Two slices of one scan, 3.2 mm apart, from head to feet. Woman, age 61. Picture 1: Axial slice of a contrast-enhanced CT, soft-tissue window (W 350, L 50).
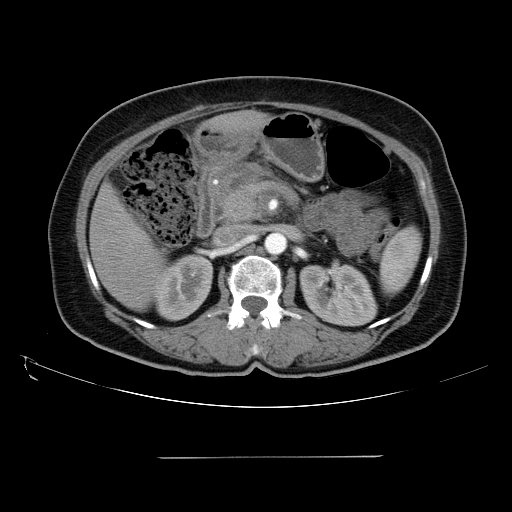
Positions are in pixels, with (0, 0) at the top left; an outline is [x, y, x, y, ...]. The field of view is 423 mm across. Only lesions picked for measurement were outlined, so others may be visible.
Measured lesion: The edge of the mass in the head of the pancreas is seen (4.9 × 2.2 cm); outline [239, 163, 252, 163, 262, 166, 265, 171, 253, 184, 238, 188, 227, 199, 224, 211, 221, 210, 216, 200, 215, 182, 218, 174].
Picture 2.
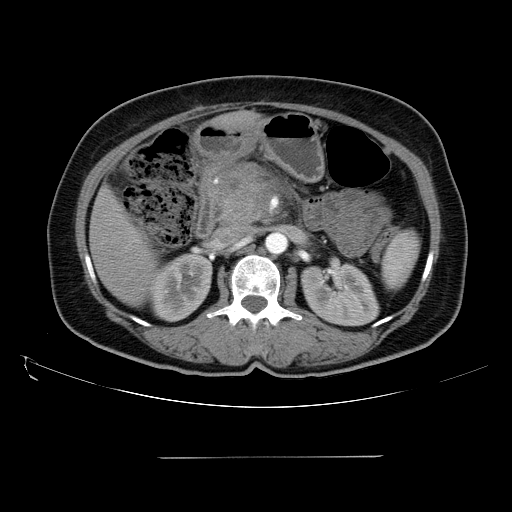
The picture shows a mass in the head of the pancreas, 5.3 × 4.5 cm, about 65 HU; outline [233, 166, 248, 166, 251, 170, 246, 188, 250, 198, 263, 205, 272, 202, 273, 208, 269, 217, 258, 222, 229, 224, 219, 218, 214, 193, 215, 183, 226, 169].
Tissue diagnosis of the mass in the head of the pancreas: ductal adenocarcinoma of the pancreas.